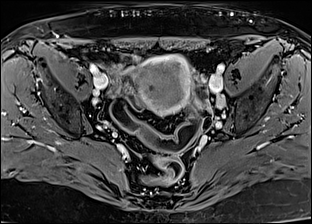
Picture 1: Axial slice of a post-contrast fat-suppressed T1-weighted MRI.
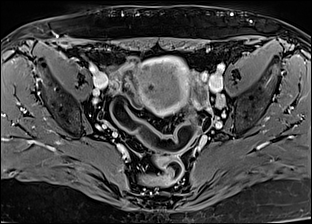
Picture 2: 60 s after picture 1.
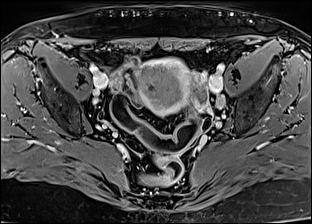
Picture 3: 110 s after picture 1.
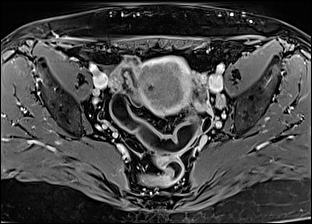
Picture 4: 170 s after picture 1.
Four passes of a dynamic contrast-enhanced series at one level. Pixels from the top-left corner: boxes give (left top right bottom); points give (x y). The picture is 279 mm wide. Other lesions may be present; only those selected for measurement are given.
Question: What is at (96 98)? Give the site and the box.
Answer: Right pelvic lymph node, 0.8 × 0.7 cm; box (92 96 99 104).
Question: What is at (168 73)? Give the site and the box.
Answer: Uterus (wall and tumor together), 5.7 × 5.3 cm; box (135 56 191 115).
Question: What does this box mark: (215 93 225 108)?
Answer: Left pelvic lymph node, 1.0 cm in short axis.
The tumor in the uterus proved to be endometrioid adenocarcinoma of the endometrium.